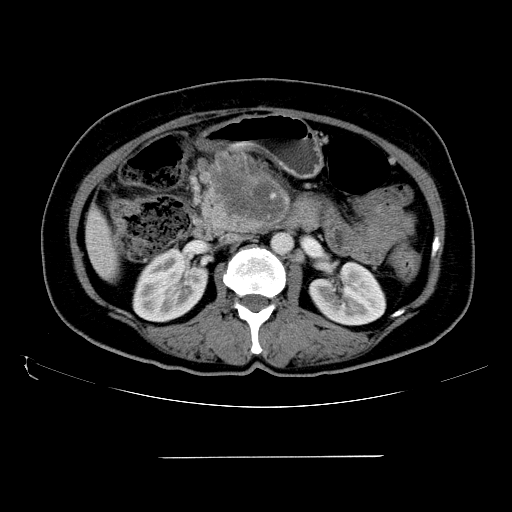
Picture 1: Contrast-enhanced CT, axial slice, soft-tissue window (W 300, L 70), mean of 3 thin slices.
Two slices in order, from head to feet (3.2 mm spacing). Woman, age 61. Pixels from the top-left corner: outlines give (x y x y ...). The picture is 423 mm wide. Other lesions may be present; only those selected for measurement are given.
Measured lesion:
- Pancreatic head mass: 7.8 × 6.5 cm; outline (222 150 231 155 243 154 251 157 284 188 288 207 282 220 250 232 219 229 207 225 202 212 202 201 210 167 217 151)
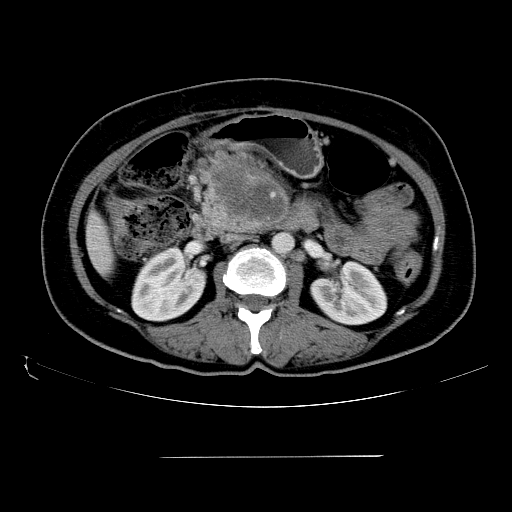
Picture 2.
- Pancreatic head mass: 7.8 × 6.5 cm; outline (220 150 229 155 248 154 281 185 286 196 285 217 249 232 223 230 206 222 202 206 215 152)
Pathology of the pancreatic head mass: ductal adenocarcinoma of the pancreas.